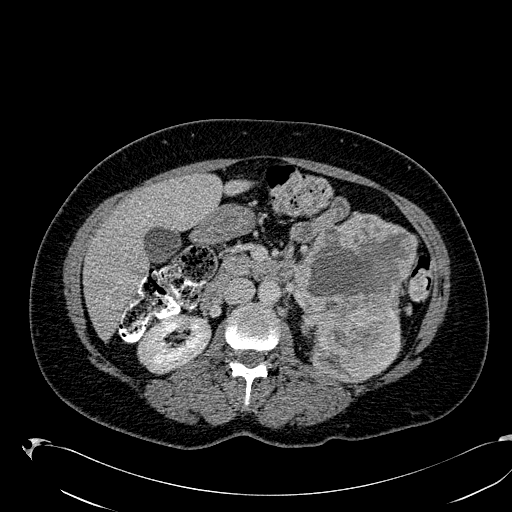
CT, axial slice, soft-tissue window (W 360, L 60).
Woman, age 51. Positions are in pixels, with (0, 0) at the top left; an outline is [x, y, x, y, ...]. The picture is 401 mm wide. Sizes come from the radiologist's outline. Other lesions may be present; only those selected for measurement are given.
Mass in the left kidney: 130 × 86 mm, mean 70 HU; outline [357, 214, 370, 214, 409, 232, 416, 245, 413, 260, 398, 291, 398, 353, 378, 372, 358, 379, 351, 378, 321, 347, 317, 338, 317, 326, 304, 309, 295, 281, 295, 271, 321, 231].
The mass in the left kidney proved to be renal cell carcinoma of the clear cell type.